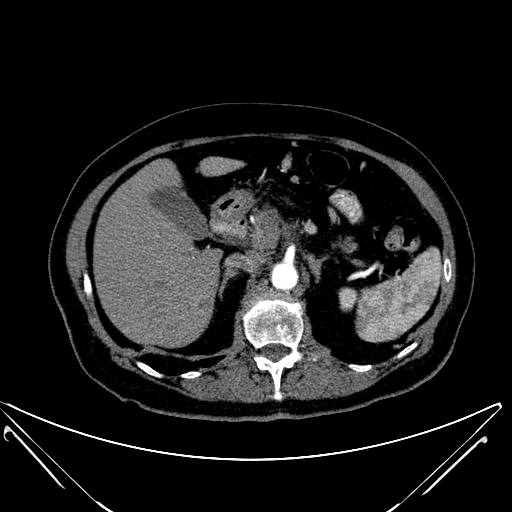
Axial slice of a contrast-enhanced CT, soft-tissue window.
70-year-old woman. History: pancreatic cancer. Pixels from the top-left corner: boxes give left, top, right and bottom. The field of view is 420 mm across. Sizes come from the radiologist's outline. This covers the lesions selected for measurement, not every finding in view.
Measured lesion: Lesion in the liver: 12 × 11 mm; <box>199 298 211 311</box>.